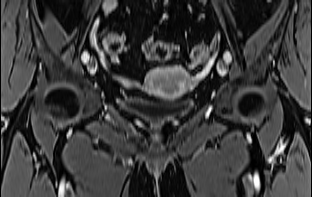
Post-contrast fat-suppressed T1-weighted MRI, coronal reformat.
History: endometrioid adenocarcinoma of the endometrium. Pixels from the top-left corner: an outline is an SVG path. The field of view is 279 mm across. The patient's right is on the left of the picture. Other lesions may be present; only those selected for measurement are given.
An endometrial mass is seen (31 mm in long axis); outline M165 69H171L174 72H178L182 74L185 78L183 84L181 85L182 90L180 93L176 94L175 95H163L160 93L159 90L153 86L151 81L154 74H162Z.